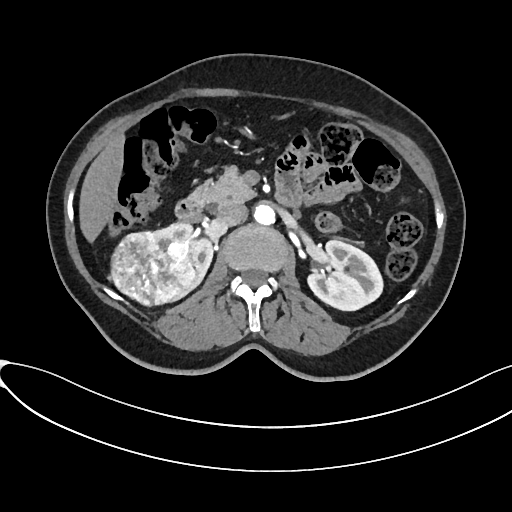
Contrast-enhanced CT (arterial phase), axial slice, soft-tissue window (W 400, L 40).
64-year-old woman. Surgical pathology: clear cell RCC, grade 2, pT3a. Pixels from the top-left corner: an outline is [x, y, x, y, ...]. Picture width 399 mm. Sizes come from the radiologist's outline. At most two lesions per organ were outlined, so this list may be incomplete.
Measured lesion:
- Mass in the right kidney: 67 mm in long axis, about 140 HU; outline [136, 232, 152, 233, 169, 259, 190, 264, 194, 269, 193, 281, 170, 300, 157, 304, 143, 303, 121, 290, 113, 280, 114, 251, 123, 237]